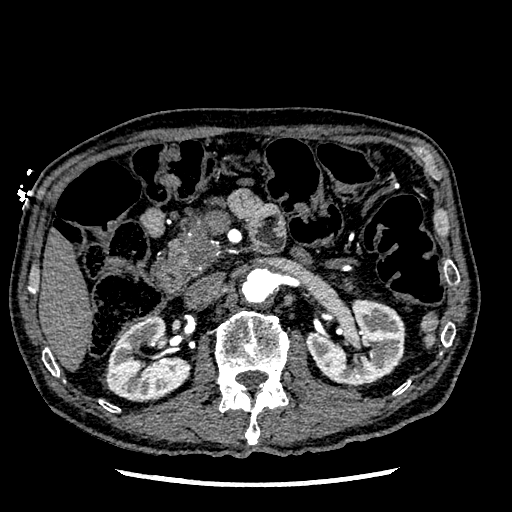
Picture 1: Axial slice of an arterial-phase CT, soft-tissue window.
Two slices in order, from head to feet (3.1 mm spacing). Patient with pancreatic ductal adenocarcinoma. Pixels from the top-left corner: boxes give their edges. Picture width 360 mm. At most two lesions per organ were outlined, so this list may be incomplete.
A tumor in the head of the pancreas is seen (31 × 22 mm); box (left=186, top=224, right=217, bottom=267).
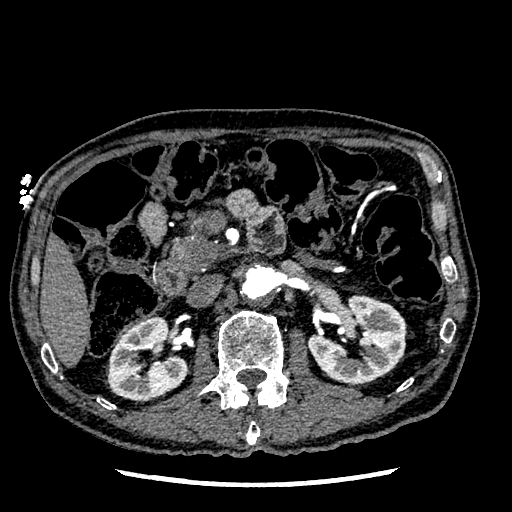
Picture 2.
The picture shows a tumor in the head of the pancreas, 28 × 25 mm; box (left=181, top=237, right=217, bottom=270).